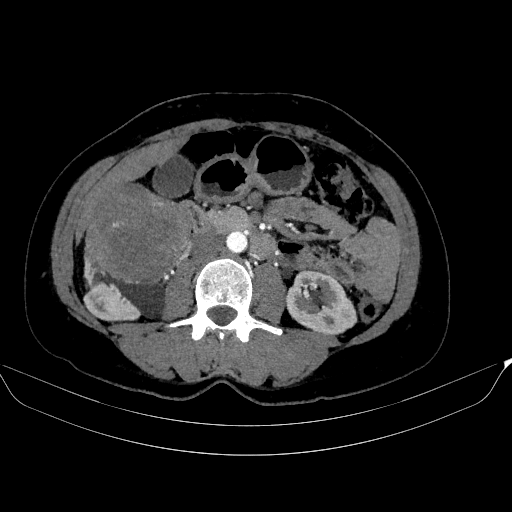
Picture 1: Axial slice of an arterial-phase CT, soft-tissue window.
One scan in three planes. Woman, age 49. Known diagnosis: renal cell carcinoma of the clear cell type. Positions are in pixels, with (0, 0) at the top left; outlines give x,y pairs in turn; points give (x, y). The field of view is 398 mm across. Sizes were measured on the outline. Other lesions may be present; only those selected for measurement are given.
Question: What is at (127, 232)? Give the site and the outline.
Answer: Mass in the right kidney, 83 × 80 mm; outline (131,183,147,188,184,208,189,219,188,238,179,257,159,279,149,283,132,284,121,281,93,257,86,245,85,235,91,213,109,190,120,184).
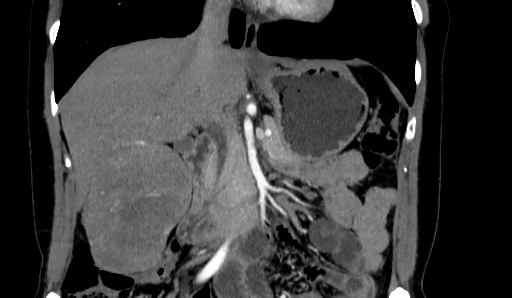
Picture 2: Arterial-phase CT, coronal reformat, soft-tissue window (W 300, L 70).
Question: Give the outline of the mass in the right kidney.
Answer: Outline (133,139,160,142,178,151,191,182,188,204,167,235,161,257,151,268,127,274,107,271,94,260,85,228,88,216,84,208,93,164,102,151,114,144), 109 × 79 mm.
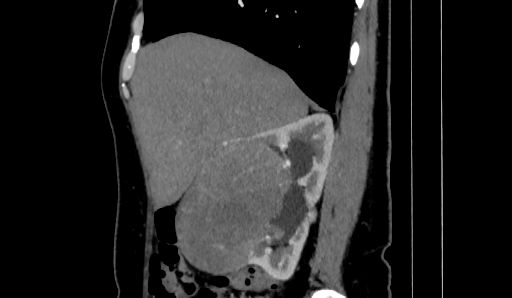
Picture 3: Arterial-phase CT, sagittal reformat, soft-tissue window.
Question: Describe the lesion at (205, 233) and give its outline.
Answer: Mass in the right kidney, 112 × 71 mm; outline (252,137,275,151,286,164,288,184,281,206,276,215,264,224,263,234,257,248,244,266,223,274,202,271,185,258,180,248,176,216,180,202,199,165,212,147,228,139).
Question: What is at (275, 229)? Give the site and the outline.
Answer: Edge of the right renal lesion, 15 mm in long axis; outline (268,224,273,224,281,229,283,234,281,237,270,237,272,235,266,229,266,226).
Whole mass in the right kidney: 84 × 79 mm across and 109 mm from top to bottom; volume about 350 mL. Pathologic stage pT2b, which fits its size.